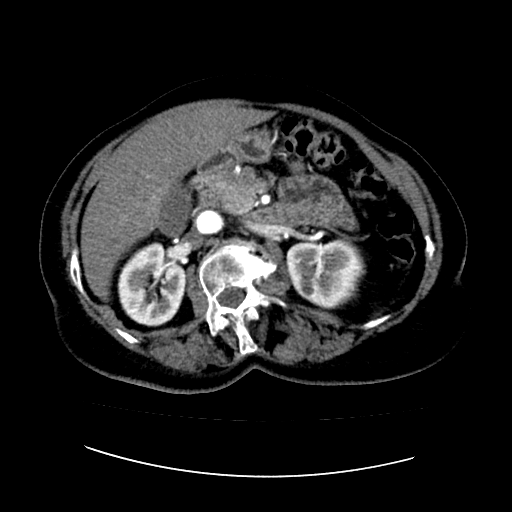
Picture 1: Axial slice of a contrast-enhanced CT, soft-tissue window (W 300, L 70).
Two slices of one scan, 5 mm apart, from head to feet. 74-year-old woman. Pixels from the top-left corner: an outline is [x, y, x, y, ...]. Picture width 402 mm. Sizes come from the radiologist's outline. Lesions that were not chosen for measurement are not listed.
Selected for measurement:
- Mass in the head of the pancreas: 3.0 × 1.7 cm; outline [244, 167, 249, 167, 253, 170, 251, 185, 249, 188, 242, 191, 232, 190, 228, 186, 219, 182, 216, 178, 219, 173, 224, 171, 238, 172]
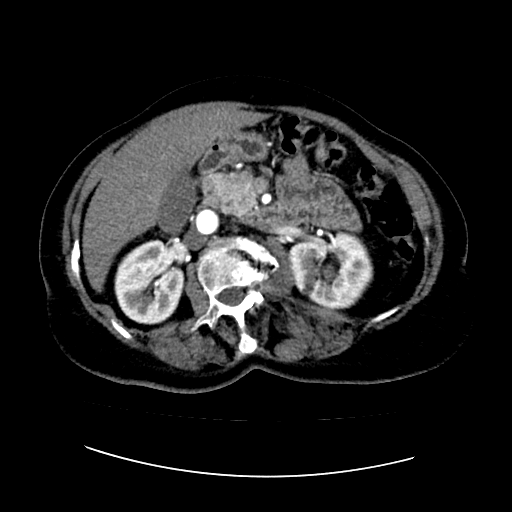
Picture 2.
- Outer part of the mass in the head of the pancreas: 2.3 × 1.4 cm; outline [240, 171, 250, 176, 249, 185, 244, 188, 235, 189, 223, 184, 223, 179, 225, 176, 230, 176]
The mass in the head of the pancreas proved to be pancreatic ductal adenocarcinoma.